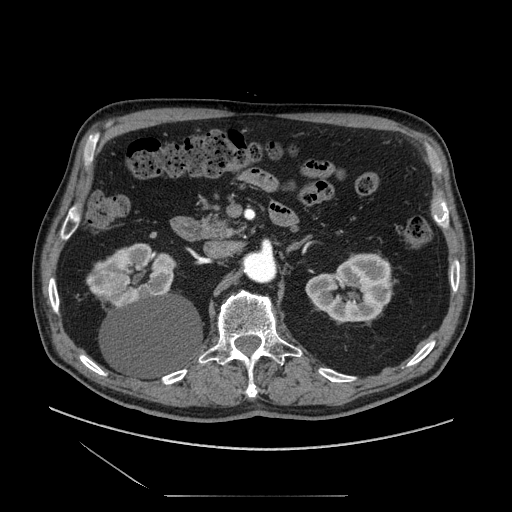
Picture 1: Axial slice of an arterial-phase CT, soft-tissue window (W 400, L 50).
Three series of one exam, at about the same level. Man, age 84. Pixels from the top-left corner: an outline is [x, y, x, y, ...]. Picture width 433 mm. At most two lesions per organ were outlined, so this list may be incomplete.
Tumor in the right kidney: 3.6 cm in long axis, averaging 85 HU; outline [99, 261, 108, 262, 113, 265, 129, 279, 125, 289, 104, 299, 95, 297, 90, 292, 87, 283, 88, 274, 94, 264].
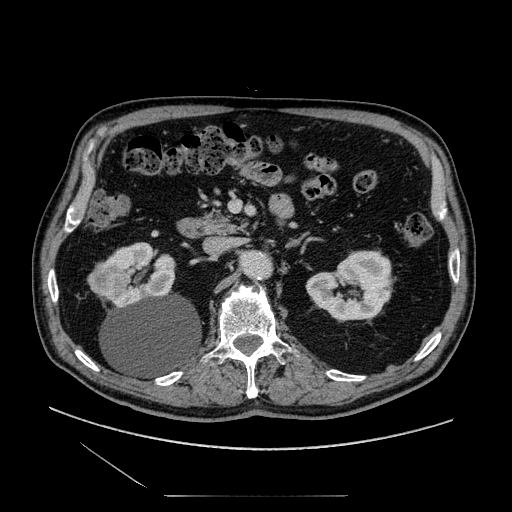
Picture 2: Axial slice of a contrast-enhanced CT (venous phase), soft-tissue window (W 350, L 50).
The picture shows a tumor in the right kidney, 3.6 × 3.0 cm, averaging 85 HU; outline [100, 262, 113, 263, 129, 276, 128, 285, 115, 295, 100, 295, 91, 289, 87, 281, 88, 273].
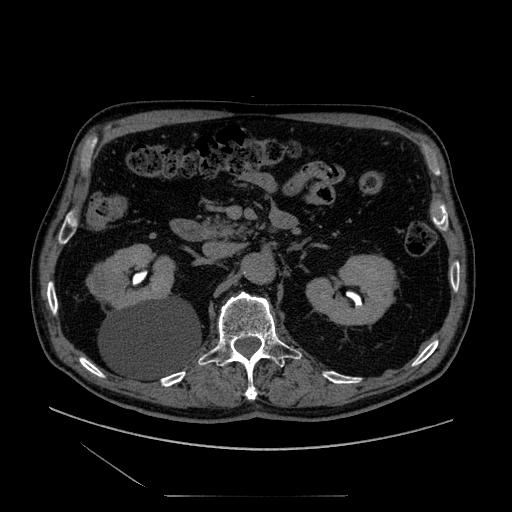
Picture 3: Axial slice of a delayed-phase CT, soft-tissue window (W 450, L 110).
Tumor in the right kidney: 3.7 × 3.4 cm, averaging 60 HU; outline [103, 261, 110, 262, 117, 266, 129, 281, 124, 291, 120, 296, 110, 300, 99, 299, 94, 296, 88, 289, 86, 283, 87, 276, 95, 265].
The tumor in the right kidney measures 85 HU on picture 1 (arterial phase), 85 HU on picture 2 (venous phase) and 60 HU on picture 3 (delayed phase).
Pathology of the tumor in the right kidney: renal cell carcinoma of the clear cell type.